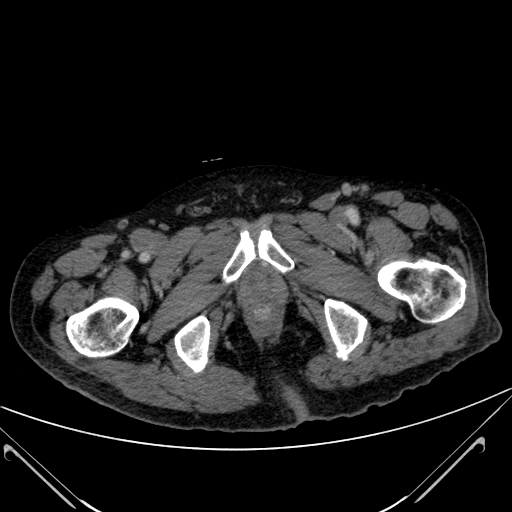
Picture 1: Axial slice of a contrast-enhanced CT, soft-tissue window (W 400, L 90).
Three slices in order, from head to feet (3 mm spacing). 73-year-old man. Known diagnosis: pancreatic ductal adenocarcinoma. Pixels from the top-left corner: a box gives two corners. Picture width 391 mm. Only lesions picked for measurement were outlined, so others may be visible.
FINDINGS: Outer part of the inguinal lymph node: 6 mm in short axis; box x1=360 y1=184 x2=367 y2=192.
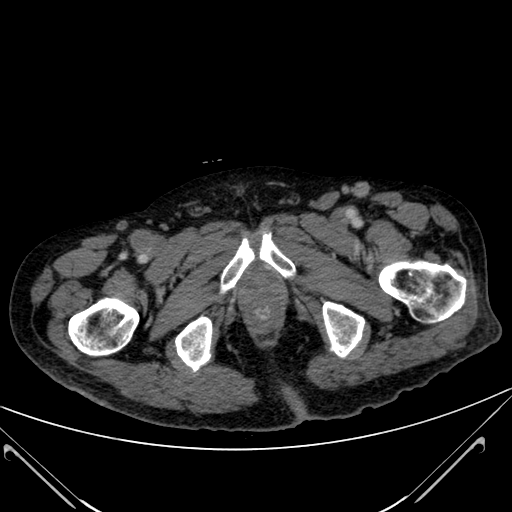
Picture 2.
FINDINGS: The picture shows an inguinal lymph node, 14 × 11 mm, mean 75 HU; box x1=353 y1=182 x2=369 y2=196.
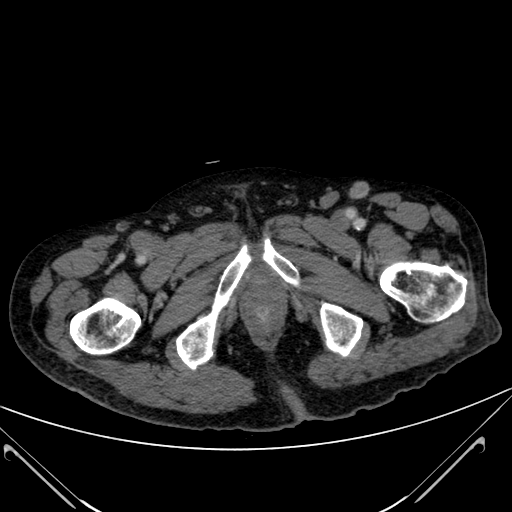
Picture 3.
FINDINGS: The picture shows an inguinal lymph node, 13 mm in short axis, mean 75 HU; box x1=349 y1=181 x2=369 y2=198.